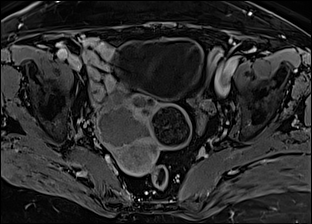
Picture 1: Post-contrast fat-suppressed T1-weighted MRI, axial slice.
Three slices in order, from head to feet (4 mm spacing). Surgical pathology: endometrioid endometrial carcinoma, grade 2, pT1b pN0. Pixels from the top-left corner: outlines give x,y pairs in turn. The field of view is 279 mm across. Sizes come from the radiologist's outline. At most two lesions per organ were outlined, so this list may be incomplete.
- Uterus with the tumor inside it: 89 × 72 mm; outline (141,94,160,103,179,106,189,118,192,130,188,144,182,147,160,151,153,169,143,175,129,174,121,170,110,152,99,142,94,130,95,114,105,100,119,96)
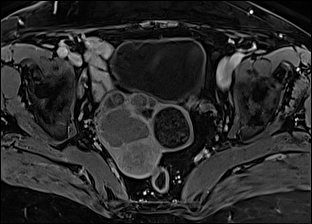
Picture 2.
- Uterus with the tumor inside it: 90 × 75 mm; outline (141,93,161,103,185,108,192,124,193,137,186,146,164,152,158,168,151,174,139,178,133,177,120,171,99,140,95,115,101,100,109,94)
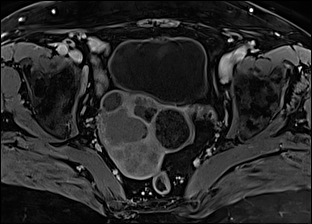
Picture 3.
- Uterus with the tumor inside it: 90 mm in long axis; outline (110,91,139,93,160,103,185,108,193,129,192,141,165,155,160,168,153,175,141,179,126,176,109,155,100,140,97,128,101,100)